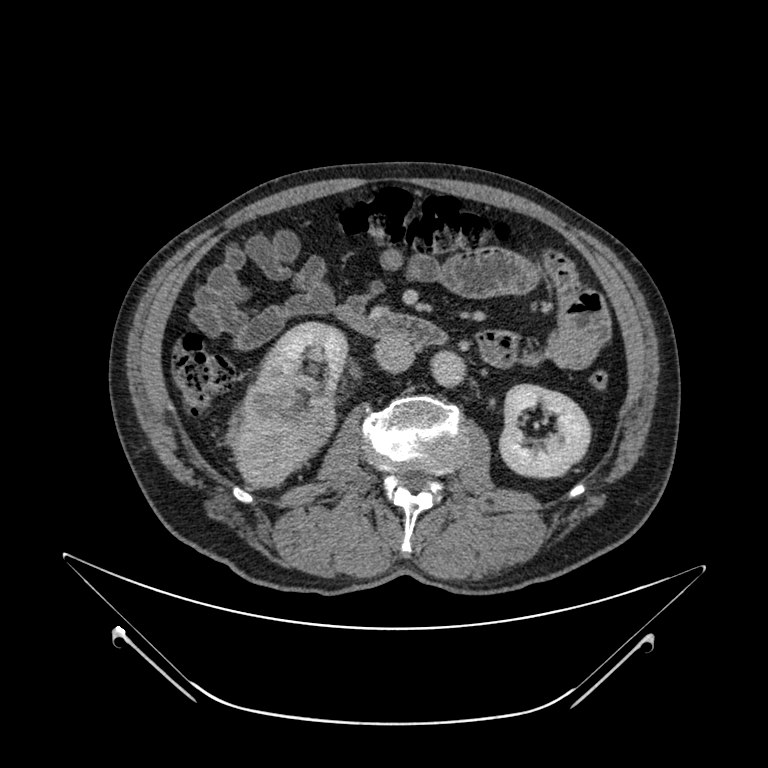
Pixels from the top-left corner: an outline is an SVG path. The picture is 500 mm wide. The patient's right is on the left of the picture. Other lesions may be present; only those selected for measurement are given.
- Outlined region in the right kidney: 7.8 cm in long axis, averaging 75 HU; outline M295 374L310 381L334 412L335 428L321 450L275 486L260 488L243 478L233 457L229 438L231 417L250 383L262 378Z
Axial slice of a venous-phase CT, soft-tissue window (W 400, L 50).